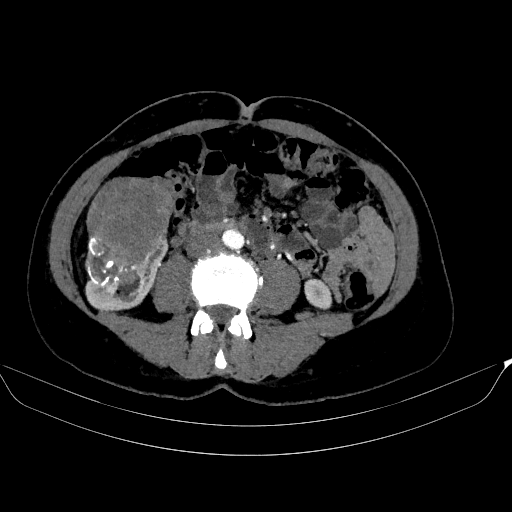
Axial slice of a contrast-enhanced CT (arterial phase), soft-tissue window (W 300, L 70).
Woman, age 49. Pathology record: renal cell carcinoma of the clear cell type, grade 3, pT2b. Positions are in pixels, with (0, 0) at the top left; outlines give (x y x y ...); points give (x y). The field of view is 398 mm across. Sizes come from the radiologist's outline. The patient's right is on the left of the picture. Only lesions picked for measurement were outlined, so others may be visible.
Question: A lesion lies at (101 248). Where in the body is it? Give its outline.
Answer: Right renal lesion, 4.8 × 2.7 cm; outline (90 237 97 238 105 242 120 259 132 267 135 274 132 283 107 287 97 284 91 279 86 267 87 247).
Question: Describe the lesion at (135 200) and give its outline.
Answer: Tumor in the right kidney, 6.9 cm in long axis; outline (130 177 149 181 164 188 171 201 170 214 160 243 150 255 134 262 125 261 107 242 90 234 87 226 87 215 95 196 105 182 115 178).